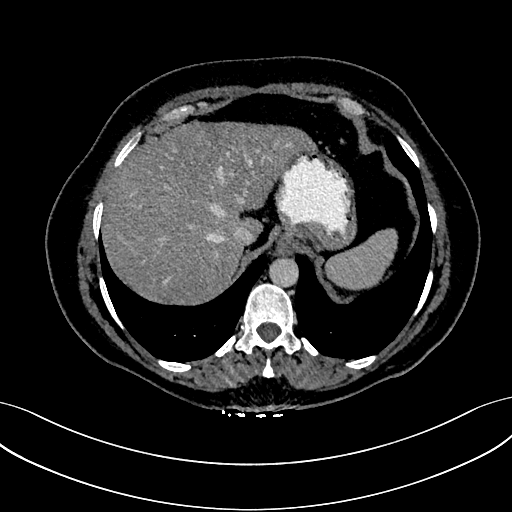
Picture 1: Axial slice of a venous-phase CT, soft-tissue window (W 300, L 70).
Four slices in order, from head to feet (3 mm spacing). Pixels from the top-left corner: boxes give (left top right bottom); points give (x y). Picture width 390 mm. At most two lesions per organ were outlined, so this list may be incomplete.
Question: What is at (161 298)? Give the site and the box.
Answer: Hepatic lesion, 1.3 cm in long axis, mean 45 HU; box (158 292 170 303).
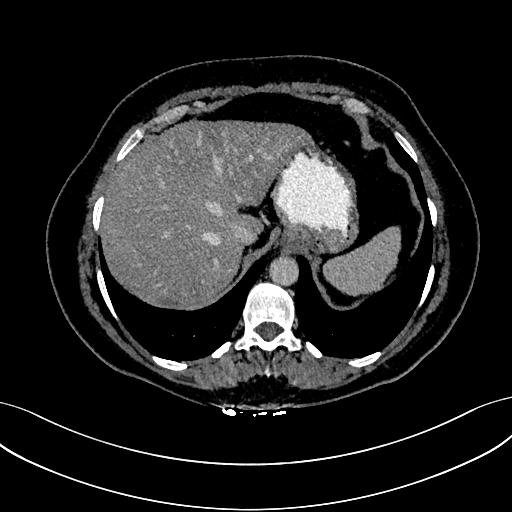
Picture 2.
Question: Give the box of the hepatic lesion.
Answer: Box (156 294 176 307), 1.7 × 0.9 cm, about 35 HU.
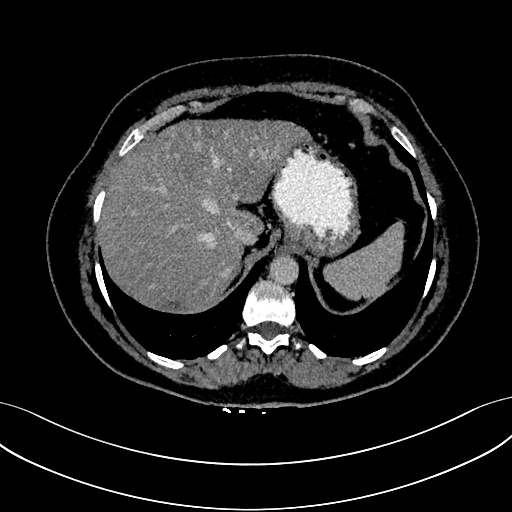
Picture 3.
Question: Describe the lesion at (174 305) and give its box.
Answer: Hepatic lesion, 1.2 × 0.9 cm, averaging 20 HU; box (167 299 181 310).
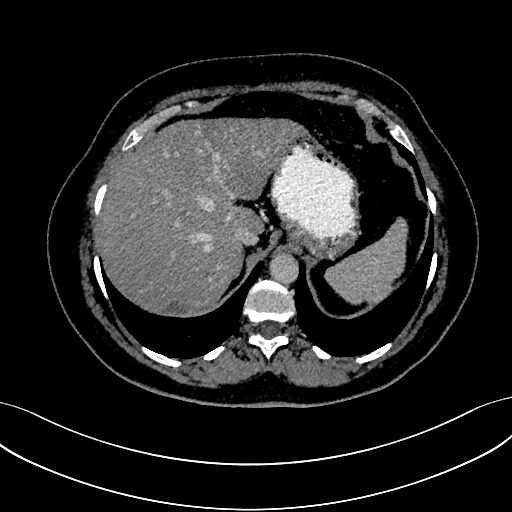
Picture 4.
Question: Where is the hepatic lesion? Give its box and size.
Answer: Box (165 300 184 314), 1.5 cm in long axis, averaging 25 HU.